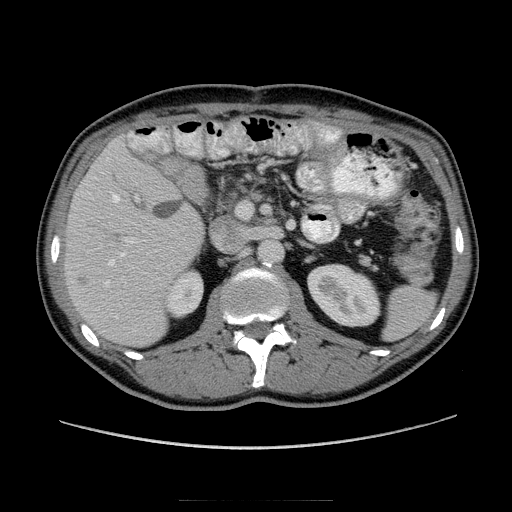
Picture 1: Axial slice of a contrast-enhanced CT, soft-tissue window (W 360, L 60).
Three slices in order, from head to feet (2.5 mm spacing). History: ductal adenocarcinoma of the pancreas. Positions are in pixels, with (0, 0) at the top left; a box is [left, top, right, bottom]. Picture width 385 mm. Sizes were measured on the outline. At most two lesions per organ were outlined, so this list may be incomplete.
- Retroperitoneal lymph node: 8 × 7 mm; box [228, 191, 237, 199]
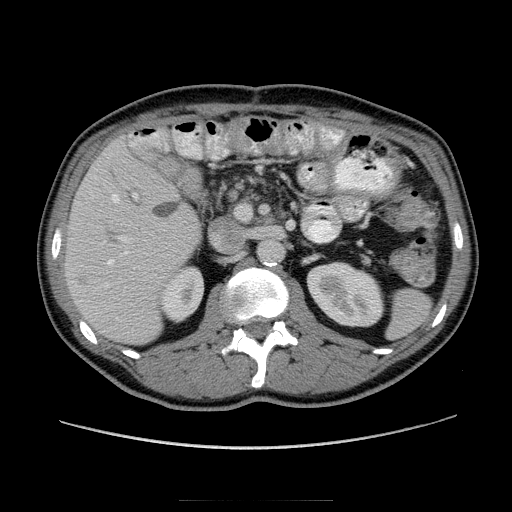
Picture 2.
- Retroperitoneal lymph node: 8 mm in short axis, mean 65 HU; box [227, 190, 237, 201]
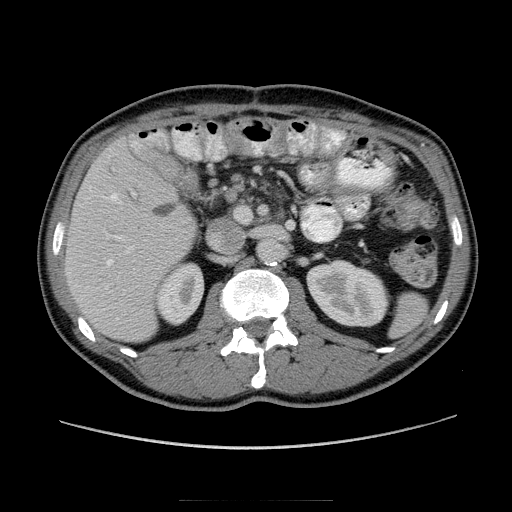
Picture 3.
- Retroperitoneal lymph node: 12 × 9 mm, mean 80 HU; box [225, 188, 237, 203]